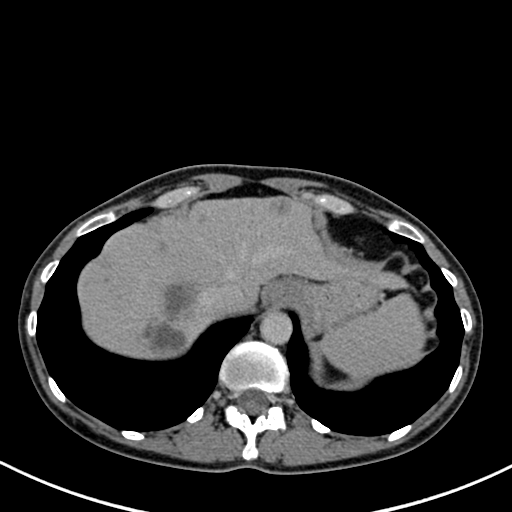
Contrast-enhanced CT, axial slice, soft-tissue window.
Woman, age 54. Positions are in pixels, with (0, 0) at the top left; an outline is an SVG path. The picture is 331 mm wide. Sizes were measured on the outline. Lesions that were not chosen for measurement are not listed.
A mass in the liver (no. 1) is seen (2.9 × 2.3 cm); outline M154 320H167L177 324L185 334L184 347L180 352L172 355H163L154 352L145 343L144 330L145 326Z. Mass in the liver (no. 2): 3.1 × 2.9 cm; outline M173 276H180L191 280L197 288L198 301L196 308L180 319L166 318L160 315L155 308L153 300V291L155 285L160 281Z.